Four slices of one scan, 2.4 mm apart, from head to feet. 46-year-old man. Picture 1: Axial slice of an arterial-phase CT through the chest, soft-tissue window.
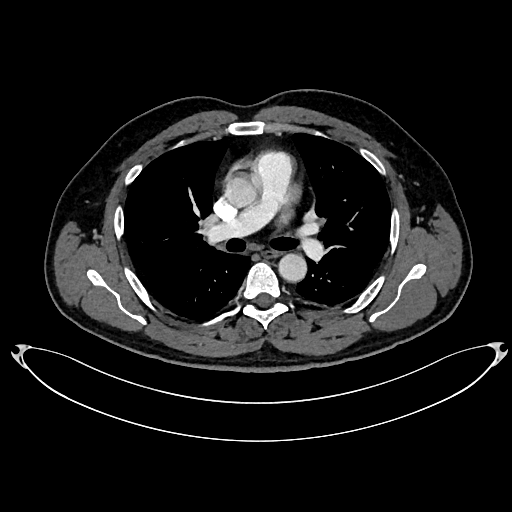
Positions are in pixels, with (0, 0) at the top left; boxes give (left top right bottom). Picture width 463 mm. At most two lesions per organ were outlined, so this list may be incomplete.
Selected for measurement:
- Mediastinal lymph node: 6 mm in short axis; box (248 243 264 250)
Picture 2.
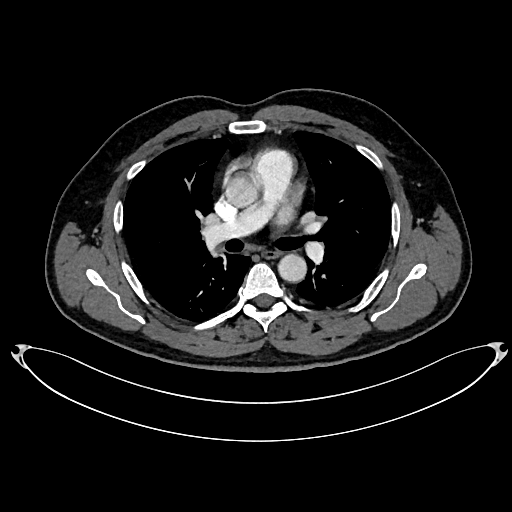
- Mediastinal lymph node: 6 mm in short axis; box (246 244 265 251)
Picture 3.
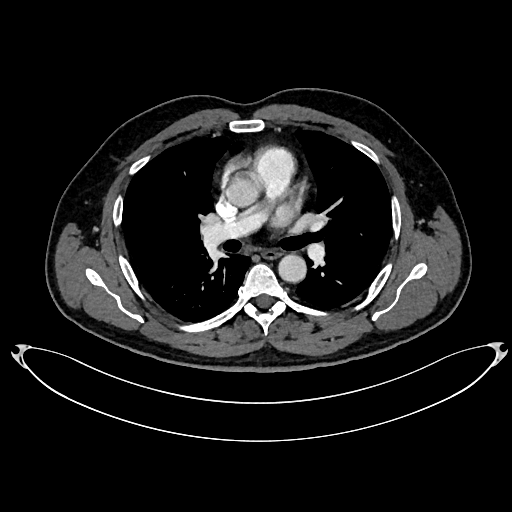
- Mediastinal lymph node: 16 × 5 mm; box (246 245 263 251)
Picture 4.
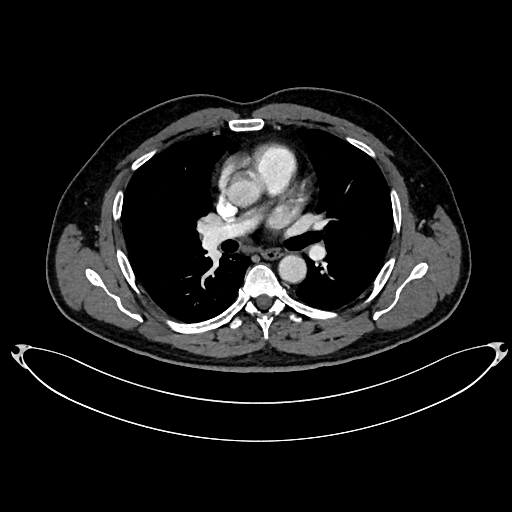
- Edge of the mediastinal lymph node: 2 mm in short axis; box (254 248 262 251)